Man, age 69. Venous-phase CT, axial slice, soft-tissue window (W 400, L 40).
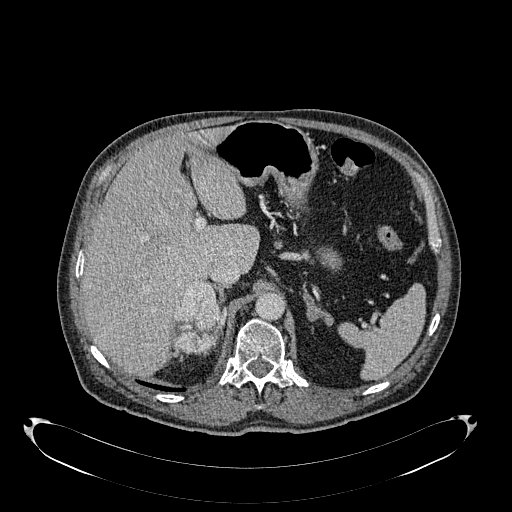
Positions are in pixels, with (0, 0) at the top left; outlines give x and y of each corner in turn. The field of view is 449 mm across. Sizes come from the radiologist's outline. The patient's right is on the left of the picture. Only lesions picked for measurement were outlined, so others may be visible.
FINDINGS: The picture shows a tumor in the right kidney, 65 mm in long axis, averaging 95 HU; <outline>196 282 203 282 211 288 217 302 219 329 209 350 190 354 179 349 172 341 171 321 188 288</outline>.
IMPRESSION: Tissue diagnosis of the tumor in the right kidney: clear cell renal cell carcinoma.